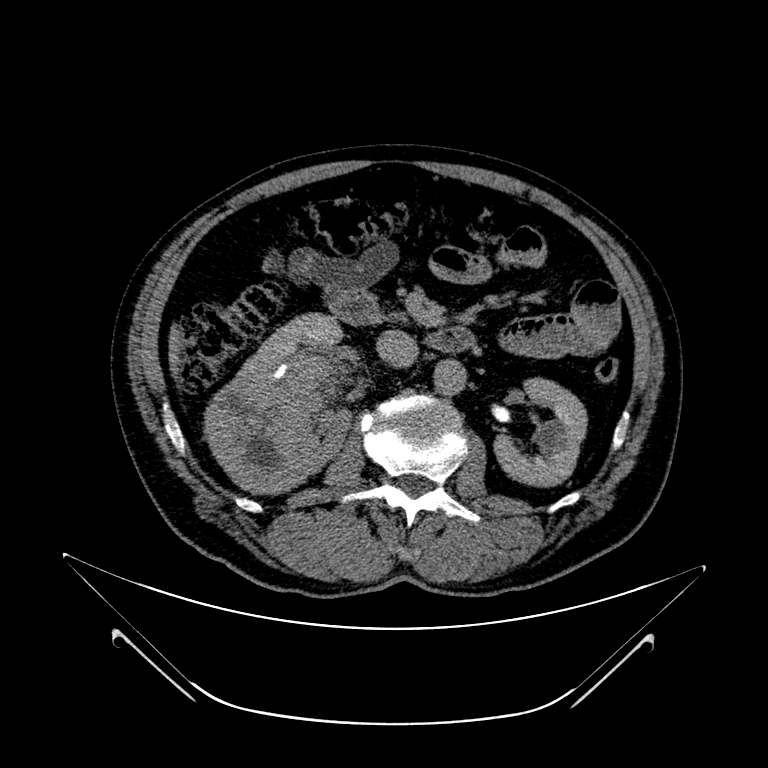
Contrast-enhanced CT (delayed phase), axial slice, soft-tissue window (W 300, L 70), mean of 3 thin slices.
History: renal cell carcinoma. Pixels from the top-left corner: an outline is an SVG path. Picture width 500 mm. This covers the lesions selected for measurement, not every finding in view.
- Outlined region in the right kidney: 9.8 cm in long axis; outline M281 357L316 358L324 362L328 371L325 390L328 403L333 407L346 412L350 417V424L341 445L328 463L290 489L260 494L242 488L226 474L211 447L206 428L205 412L207 405L239 371L253 363Z
- Lesion in the left kidney: 2.6 cm in long axis; outline M551 420H560L568 427L571 435V440L568 448L556 457H547L541 453L536 439L537 431L541 424Z